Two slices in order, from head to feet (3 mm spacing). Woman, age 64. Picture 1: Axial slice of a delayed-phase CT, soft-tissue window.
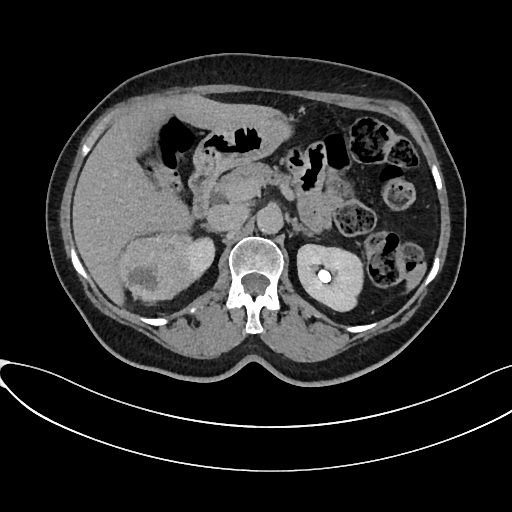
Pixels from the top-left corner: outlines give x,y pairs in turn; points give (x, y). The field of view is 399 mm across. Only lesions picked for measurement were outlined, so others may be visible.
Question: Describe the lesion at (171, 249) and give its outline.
Answer: Tumor in the right kidney, 63 × 54 mm; outline (165,232,189,236,192,241,190,272,185,286,177,294,161,300,145,300,130,292,118,270,123,252,130,242).
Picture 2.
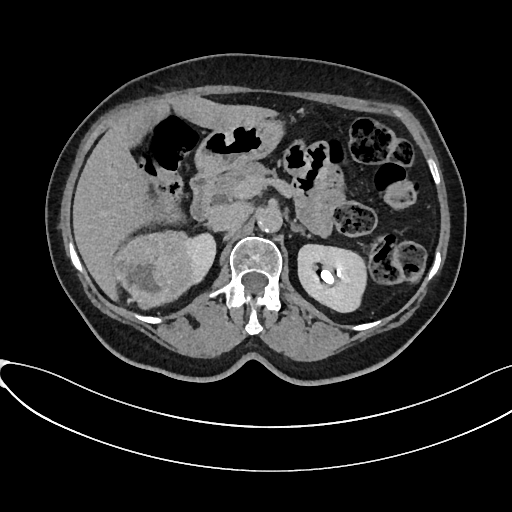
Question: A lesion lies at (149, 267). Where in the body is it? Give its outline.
Answer: Tumor in the right kidney, 68 mm in long axis; outline (166,231,187,234,193,253,193,273,189,285,171,300,147,308,140,307,115,273,114,261,117,252,126,243,141,236).
Pathology of the tumor in the right kidney: clear cell renal cell carcinoma.